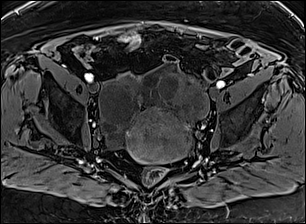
Picture 1: Axial slice of a post-contrast fat-suppressed T1-weighted MRI.
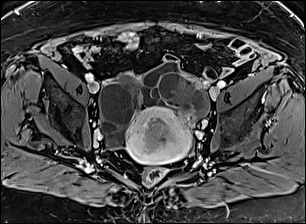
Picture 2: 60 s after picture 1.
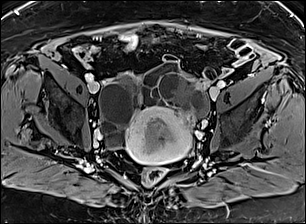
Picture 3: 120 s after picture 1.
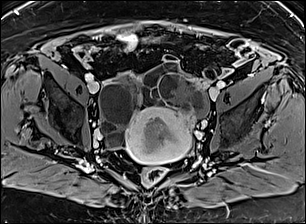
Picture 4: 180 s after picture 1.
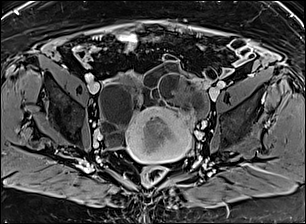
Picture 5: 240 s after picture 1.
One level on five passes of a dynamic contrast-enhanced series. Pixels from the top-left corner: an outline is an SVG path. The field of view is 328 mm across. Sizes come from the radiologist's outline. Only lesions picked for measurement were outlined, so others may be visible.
FINDINGS:
1. The picture shows a mass in the right ovary, 8.8 × 4.6 cm; outline M132 70L140 79L139 107L126 127L121 147L108 148L105 145L99 117L98 98L102 83L118 73Z.
2. An endometrial mass is seen (5.2 × 4.5 cm); outline M155 113L164 117L180 130L183 136V142L178 148L169 150L150 159H144L139 157L137 150L139 126L145 116Z.
3. The picture shows a lesion in the left ovary, 8.1 cm in long axis; outline M166 61L178 62L181 69L197 76V88L207 95L209 108L206 116L193 119L183 111L167 107L161 100L153 106L144 105L141 90L145 73Z.
IMPRESSION: The endometrial mass proved to be endometrial carcinoma, endometrioid type.